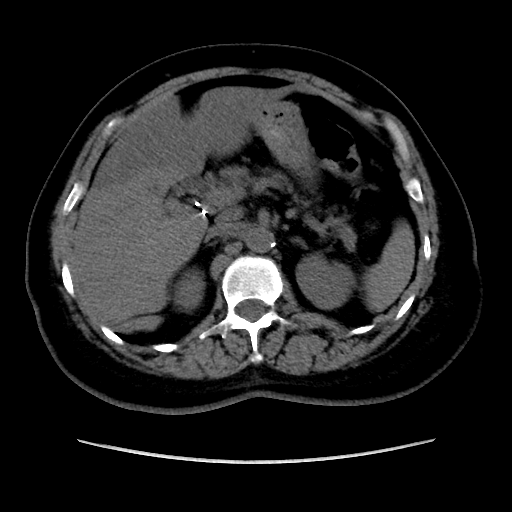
Picture 1: Axial slice of a CT, soft-tissue window (W 300, L 70).
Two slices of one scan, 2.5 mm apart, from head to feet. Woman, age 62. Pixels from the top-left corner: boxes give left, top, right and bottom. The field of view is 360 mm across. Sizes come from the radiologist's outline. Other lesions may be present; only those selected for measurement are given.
- Retroperitoneal lymph node: 1.1 cm in short axis, mean 25 HU; <box>215 205 246 221</box>
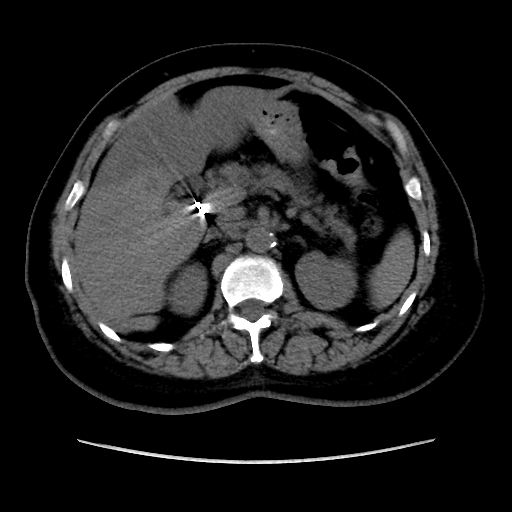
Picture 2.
- Retroperitoneal lymph node: 0.9 cm in short axis, mean 30 HU; <box>216 206 247 220</box>